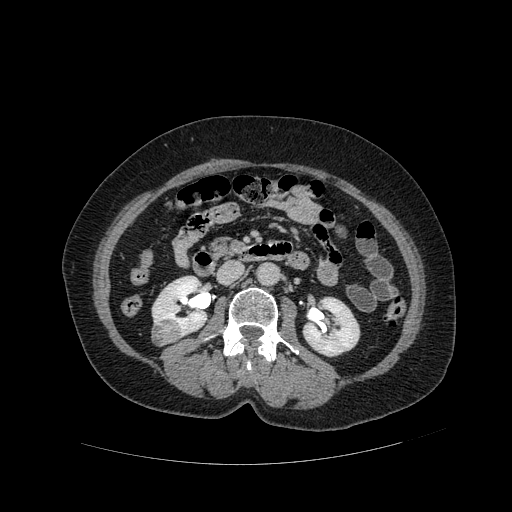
Picture 1: Contrast-enhanced CT (delayed phase), axial slice, soft-tissue window (W 400, L 50).
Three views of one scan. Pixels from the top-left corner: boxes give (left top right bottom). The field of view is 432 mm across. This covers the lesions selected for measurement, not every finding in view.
- Right renal lesion: 29 mm in long axis, averaging 95 HU; box (151 318 182 345)
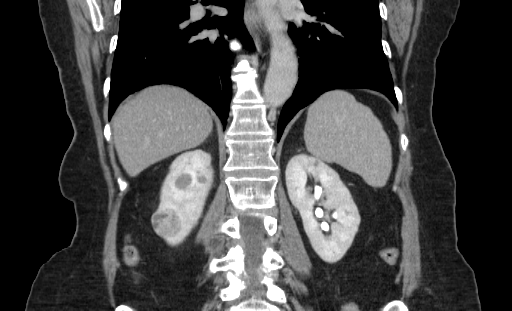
Picture 2: Delayed-phase CT, coronal reformat, soft-tissue window (W 400, L 50).
- Right renal lesion: 28 × 27 mm, mean 100 HU; box (151 207 182 237)
- Right renal mass: 17 mm in long axis, about 80 HU; box (174 173 191 189)
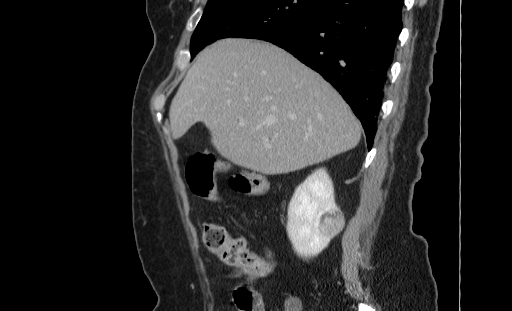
Picture 3: Sagittal reformat of a contrast-enhanced CT (delayed phase), soft-tissue window (W 400, L 50).
- Right renal lesion: 28 mm in long axis, about 95 HU; box (316 207 344 237)
In three dimensions the right renal lesion is 29 × 22 × 26 mm (long axis, short axis, height), with a volume near 8.8 mL.
Tissue diagnosis of the right renal mass: renal cell carcinoma of the clear cell type.